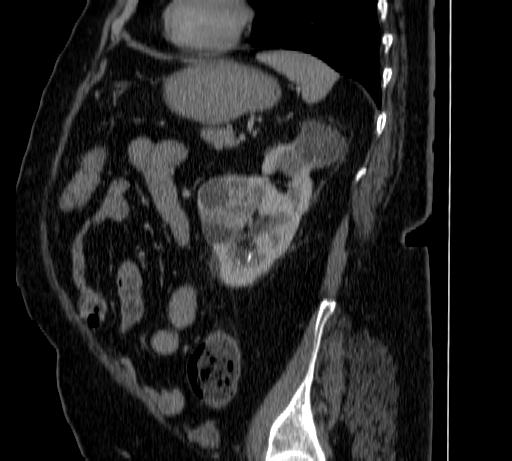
TECHNIQUE: Sagittal reformat of a contrast-enhanced CT, soft-tissue window (W 450, L 110).
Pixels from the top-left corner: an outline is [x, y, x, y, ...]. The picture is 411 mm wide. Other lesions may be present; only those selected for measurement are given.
FINDINGS: The picture shows a mass in the left kidney, 50 × 38 mm, mean 30 HU; outline [320, 121, 331, 125, 344, 138, 346, 144, 343, 155, 323, 167, 297, 164, 285, 150, 295, 138, 302, 126, 301, 122].